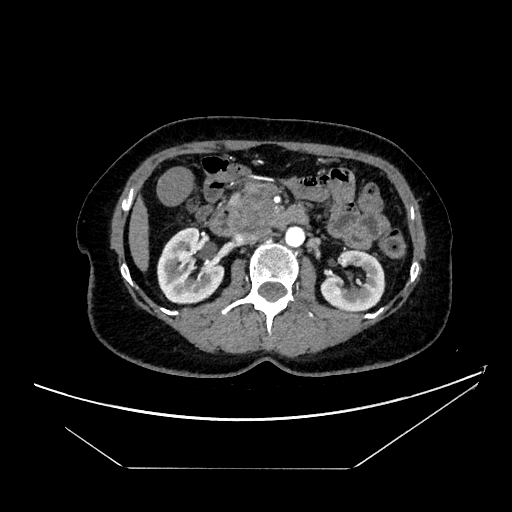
Picture 1: Contrast-enhanced CT (arterial phase), axial slice, soft-tissue window (W 350, L 50).
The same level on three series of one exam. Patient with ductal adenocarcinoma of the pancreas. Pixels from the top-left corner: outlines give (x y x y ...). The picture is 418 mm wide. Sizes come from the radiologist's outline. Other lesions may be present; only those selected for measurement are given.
A tumor in the head of the pancreas is seen (29 mm in long axis, about 60 HU); outline (251 184 256 184 261 187 263 193 263 201 261 205 258 207 254 208 247 207 244 208 236 208 230 206 229 202 229 198 232 194 240 191 247 185).
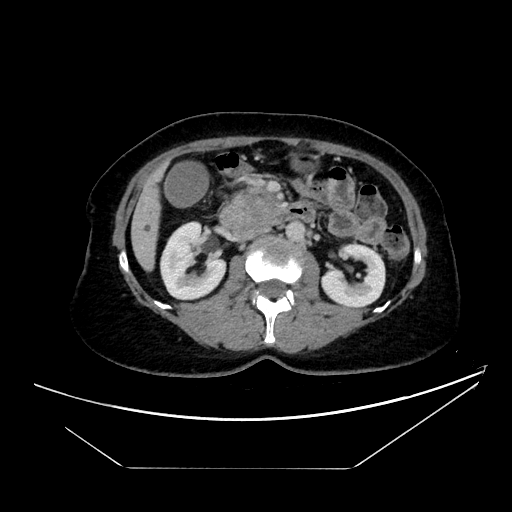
Picture 2: Contrast-enhanced CT (venous phase), axial slice, soft-tissue window (W 360, L 60).
The picture shows a tumor in the head of the pancreas, 28 mm in long axis, averaging 70 HU; outline (253 186 260 186 266 189 267 202 260 208 243 208 235 202 236 195).
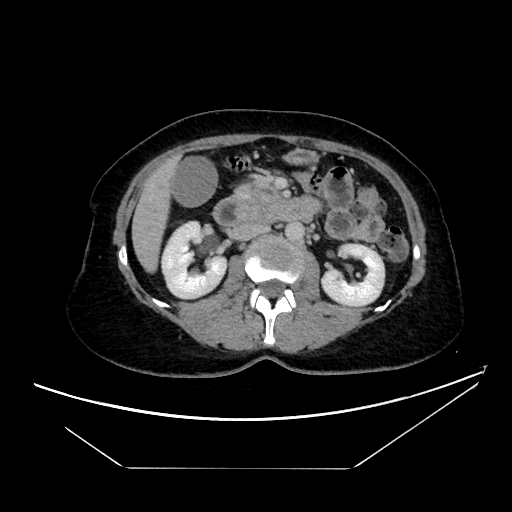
Picture 3: Venous-phase CT, axial slice, soft-tissue window (W 350, L 50).
A tumor in the head of the pancreas is seen (28 × 18 mm, about 70 HU); outline (254 186 262 186 270 189 281 198 281 204 280 206 274 209 262 209 257 207 249 199 249 194 251 188).
Mean attenuation of the tumor in the head of the pancreas: 60 HU on picture 1 (arterial phase), 70 HU on picture 2 (venous phase) and 70 HU on picture 3 (venous phase).